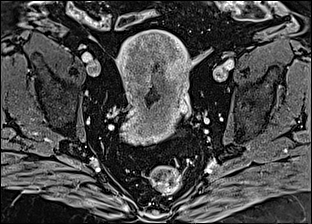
Picture 1: Axial slice of a post-contrast fat-suppressed T1-weighted MRI. 279 mm wide.
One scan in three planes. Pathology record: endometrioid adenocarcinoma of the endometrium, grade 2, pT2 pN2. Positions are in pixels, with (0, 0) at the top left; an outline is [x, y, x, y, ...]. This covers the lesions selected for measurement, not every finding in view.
The tumor-bearing uterus is seen (106 × 66 mm); outline [148, 29, 164, 30, 179, 39, 185, 47, 188, 57, 187, 98, 173, 131, 169, 136, 159, 141, 147, 144, 132, 144, 125, 139, 122, 131, 122, 126, 129, 117, 132, 109, 125, 94, 123, 80, 117, 63, 118, 53, 123, 43, 137, 32].
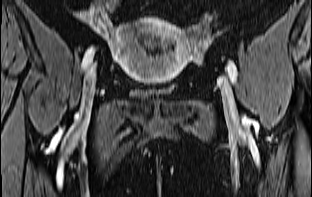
Picture 2: Post-contrast fat-suppressed T1-weighted MRI, coronal reformat. 279 mm wide.
Tumor-bearing uterus: 85 × 62 mm; outline [141, 16, 157, 16, 177, 25, 195, 40, 191, 46, 196, 47, 193, 50, 197, 57, 190, 58, 183, 71, 169, 82, 142, 84, 121, 70, 110, 50, 106, 32].
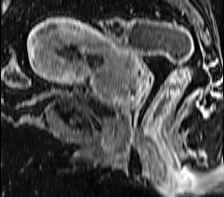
Picture 3: Post-contrast fat-suppressed T1-weighted MRI, sagittal reformat. 200 mm wide.
The tumor-bearing uterus is seen (122 × 62 mm); outline [47, 16, 68, 16, 87, 22, 103, 35, 111, 36, 116, 46, 130, 49, 140, 56, 148, 71, 152, 72, 153, 84, 148, 95, 142, 99, 145, 102, 140, 106, 110, 106, 100, 102, 90, 85, 48, 82, 33, 70, 28, 59, 26, 36].
Over the whole scan the tumor-bearing uterus measures 110 × 66 mm across and 82 mm from top to bottom, about 270 mL.